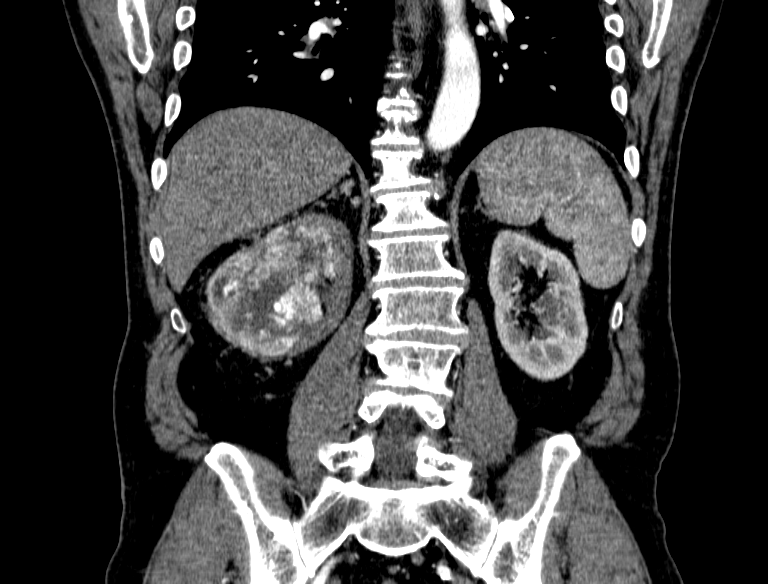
Coronal reformat of a contrast-enhanced CT (arterial phase), soft-tissue window (W 300, L 70).
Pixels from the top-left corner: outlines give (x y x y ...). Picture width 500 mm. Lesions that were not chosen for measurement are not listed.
Outlined region in the right kidney: 10.9 × 8.2 cm; outline (304 212 327 214 338 218 344 223 351 237 351 294 345 314 338 325 320 342 302 354 279 360 259 360 232 346 211 323 208 315 207 290 215 269 242 247 252 245 250 243 264 236 272 226 286 223). The picture shows a mass in the left kidney, 2.8 × 2.3 cm; outline (550 287 556 287 568 303 566 322 554 328 545 328 539 322 533 311 543 292).